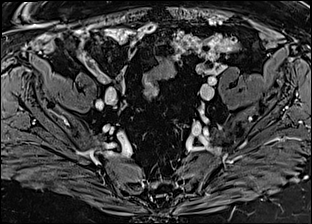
Axial slice of a post-contrast fat-suppressed T1-weighted MRI.
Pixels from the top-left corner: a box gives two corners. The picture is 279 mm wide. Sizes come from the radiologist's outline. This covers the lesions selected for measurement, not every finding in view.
Edge of the uterus: 24 × 16 mm; box x1=150 y1=60 x2=175 y2=79.